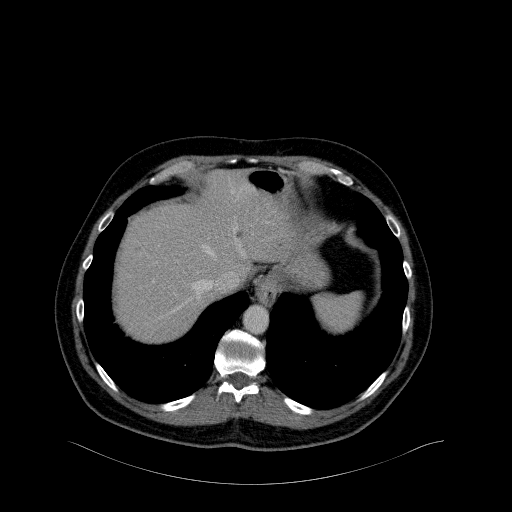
Picture 1: CT, axial slice, soft-tissue window.
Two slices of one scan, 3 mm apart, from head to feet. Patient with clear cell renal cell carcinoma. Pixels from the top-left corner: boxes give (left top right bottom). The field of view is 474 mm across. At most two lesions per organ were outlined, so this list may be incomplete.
Measured lesion:
- Hepatic lesion: 0.9 × 0.6 cm; box (235 230 242 237)
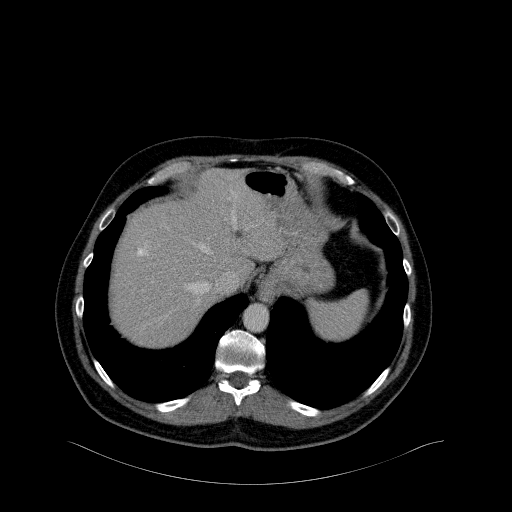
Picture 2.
- Hepatic lesion: 1.1 cm in long axis; box (234 229 243 238)